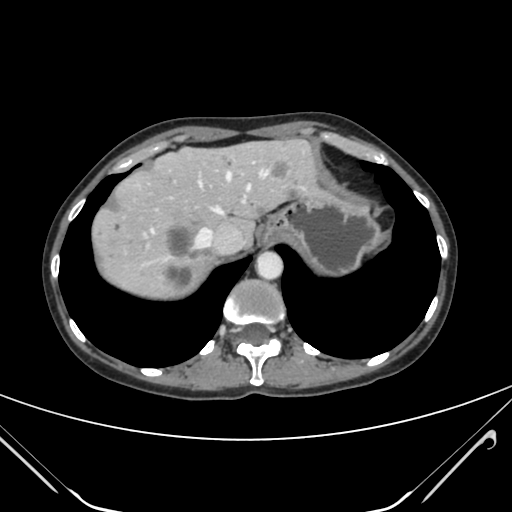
Picture 1: Contrast-enhanced CT, axial slice, soft-tissue window.
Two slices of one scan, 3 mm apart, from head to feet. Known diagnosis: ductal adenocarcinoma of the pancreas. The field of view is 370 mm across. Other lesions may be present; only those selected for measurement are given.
| Finding | Details |
|---|---|
| Hepatic lesion | 2.1 cm in long axis |
| Mass in the liver | 2.7 × 2.2 cm |
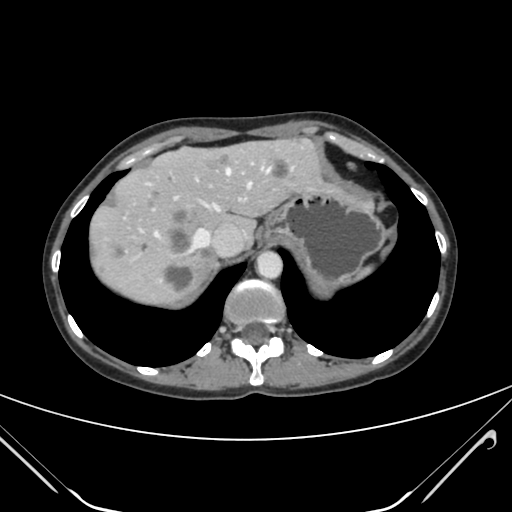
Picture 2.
| Finding | Details |
|---|---|
| Hepatic lesion | 2.4 cm in long axis |
| Mass in the liver | 2.1 × 1.8 cm |